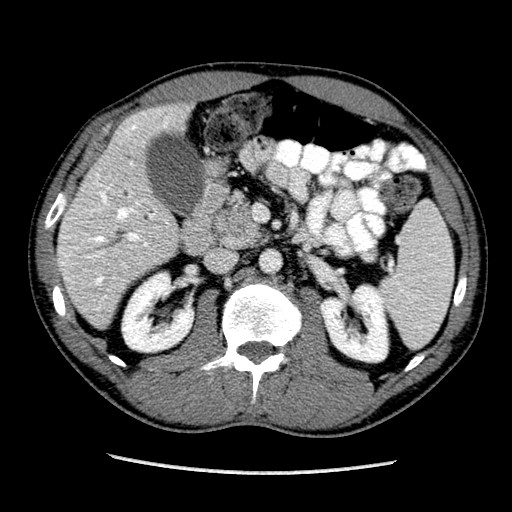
Picture 1: CT, axial slice, soft-tissue window.
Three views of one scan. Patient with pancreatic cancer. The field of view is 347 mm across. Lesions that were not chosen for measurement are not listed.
- Pancreatic mass: 3.1 × 2.2 cm
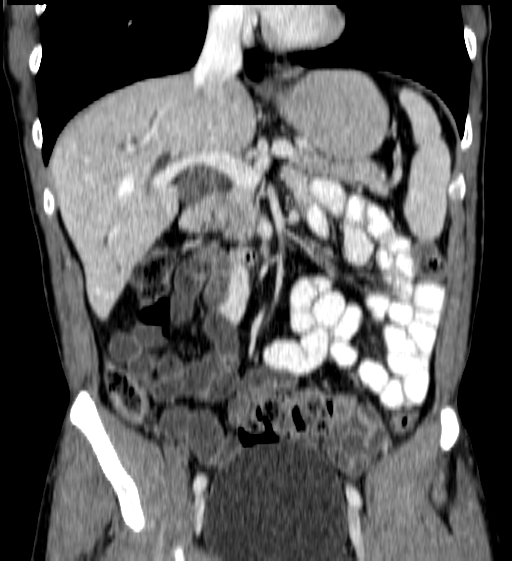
Picture 2: Coronal reformat of a CT, soft-tissue window (W 300, L 70).
- Pancreatic mass: 3.9 × 2.7 cm
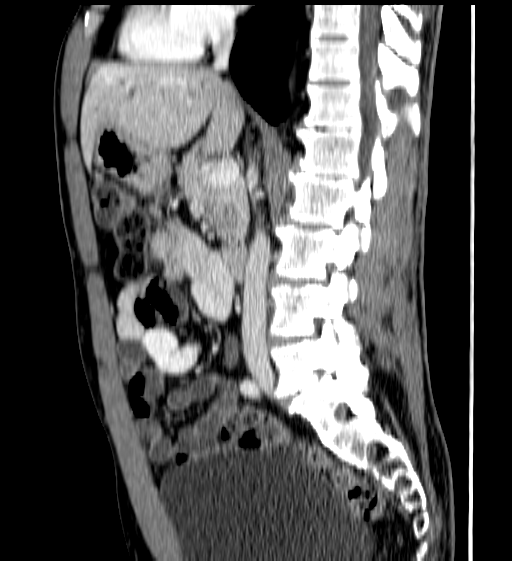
Picture 3: CT, sagittal reformat, soft-tissue window (W 300, L 70).
- Pancreatic mass: 4.8 cm in long axis
In three dimensions the pancreatic mass is 3.1 × 2.2 × 4.2 cm (long axis, short axis, height), with a volume near 12 mL.